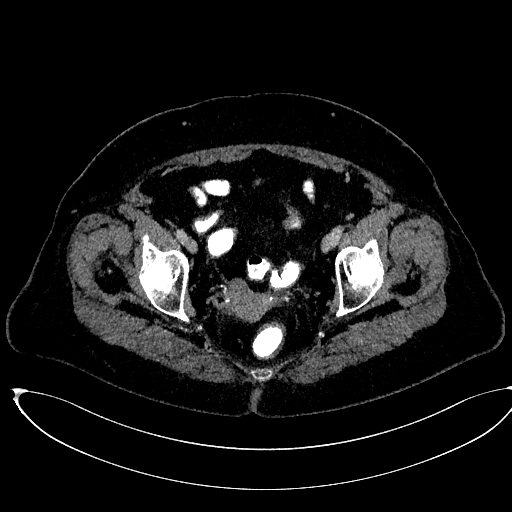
Picture 1: Venous-phase CT, axial slice, soft-tissue window (W 300, L 70).
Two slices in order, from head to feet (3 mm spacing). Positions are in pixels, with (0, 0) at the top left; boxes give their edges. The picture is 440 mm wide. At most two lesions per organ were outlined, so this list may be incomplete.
FINDINGS: The picture shows an endometrial mass, 21 × 18 mm, about 45 HU; box (left=228, top=279, right=249, bottom=301).
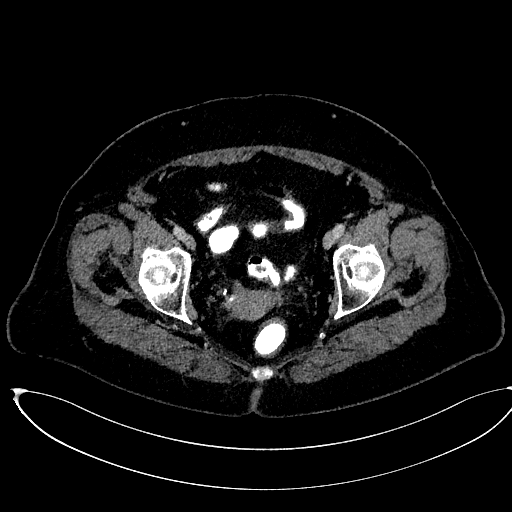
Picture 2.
FINDINGS: Edge of the endometrial mass: 13 × 11 mm; box (left=232, top=281, right=244, bottom=294).
IMPRESSION: The endometrial mass proved to be endometrial carcinoma, endometrioid type.